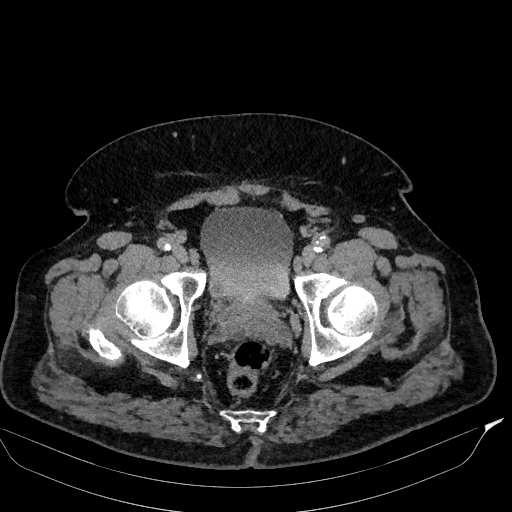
Delayed-phase CT, axial slice, soft-tissue window.
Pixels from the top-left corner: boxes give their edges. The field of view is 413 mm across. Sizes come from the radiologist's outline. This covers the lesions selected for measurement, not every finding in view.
Bladder lesion: 15 mm in long axis; box (left=208, top=280, right=224, bottom=297).